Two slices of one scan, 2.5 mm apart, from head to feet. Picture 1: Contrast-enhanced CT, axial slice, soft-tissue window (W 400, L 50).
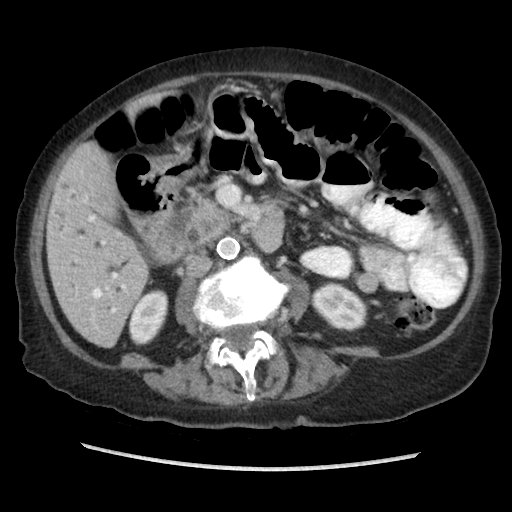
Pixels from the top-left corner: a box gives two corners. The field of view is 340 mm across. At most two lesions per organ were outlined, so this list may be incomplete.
FINDINGS: Pancreatic head mass: 10 × 8 mm, about 65 HU; box x1=204 y1=220 x2=217 y2=232.
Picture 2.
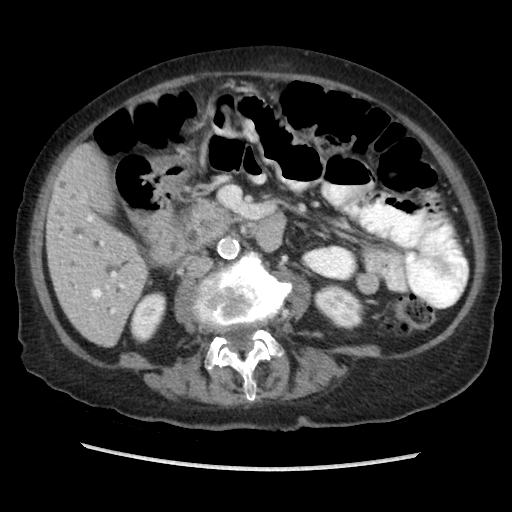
FINDINGS: The picture shows a pancreatic head mass, 10 mm in long axis, about 75 HU; box x1=203 y1=220 x2=216 y2=230.
IMPRESSION: Pathology of the pancreatic head mass: ductal adenocarcinoma of the pancreas.